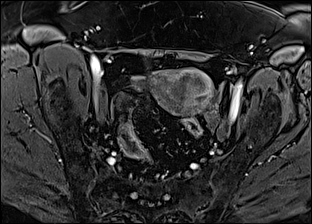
Picture 1: Oblique axial slice of a post-contrast fat-suppressed T1-weighted MRI.
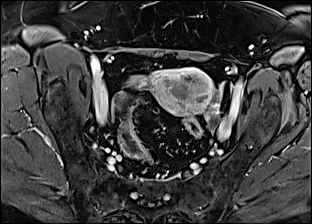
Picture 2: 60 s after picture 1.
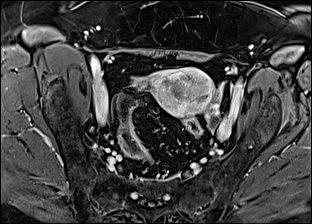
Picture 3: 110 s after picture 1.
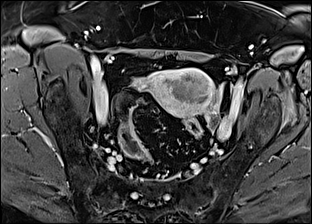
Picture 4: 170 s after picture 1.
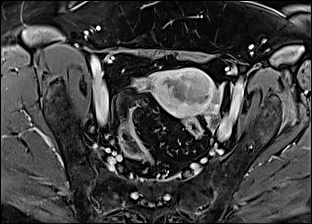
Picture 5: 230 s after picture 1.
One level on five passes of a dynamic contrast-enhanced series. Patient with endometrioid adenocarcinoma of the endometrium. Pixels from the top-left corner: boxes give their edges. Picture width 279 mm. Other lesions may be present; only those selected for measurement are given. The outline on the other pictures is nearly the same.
FINDINGS: The picture shows the uterus (wall and tumor together), box (left=153, top=68, right=215, bottom=116).